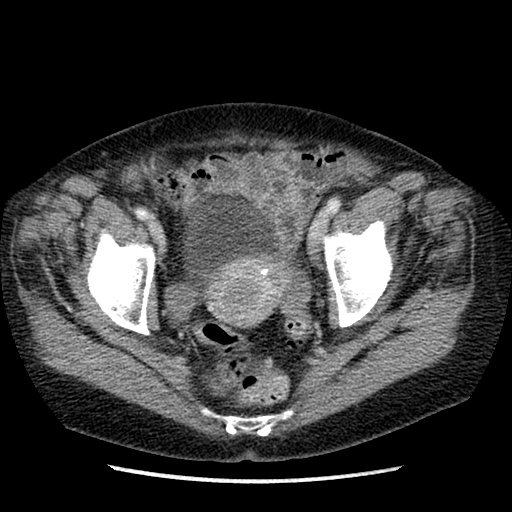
Picture 1: Contrast-enhanced CT (venous phase), axial slice, soft-tissue window (W 350, L 50).
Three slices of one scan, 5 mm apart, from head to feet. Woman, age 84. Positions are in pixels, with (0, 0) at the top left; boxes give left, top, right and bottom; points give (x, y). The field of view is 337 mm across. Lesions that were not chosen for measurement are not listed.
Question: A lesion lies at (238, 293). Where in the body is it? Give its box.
Answer: Uterine tumor, 3.2 × 2.4 cm; <box>221 277 265 314</box>.
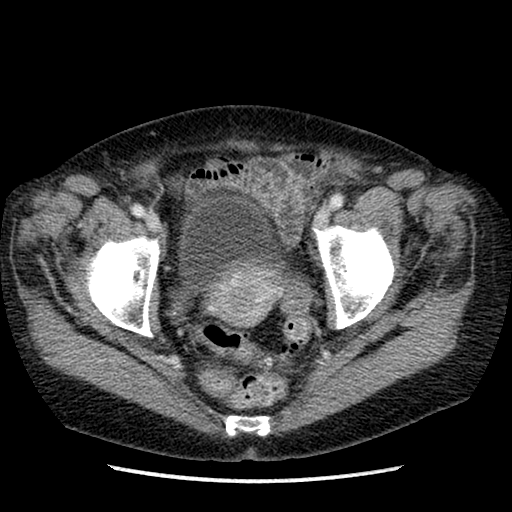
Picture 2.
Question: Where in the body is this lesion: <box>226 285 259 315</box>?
Answer: Uterine tumor, 2.4 × 2.1 cm.
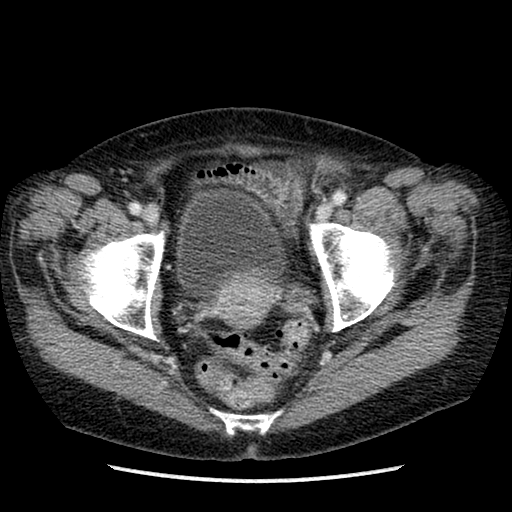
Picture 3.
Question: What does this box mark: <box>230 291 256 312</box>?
Answer: Outer part of the uterine tumor, 1.8 × 1.5 cm.
Pathology of the uterine tumor: endometrioid adenocarcinoma of the endometrium.